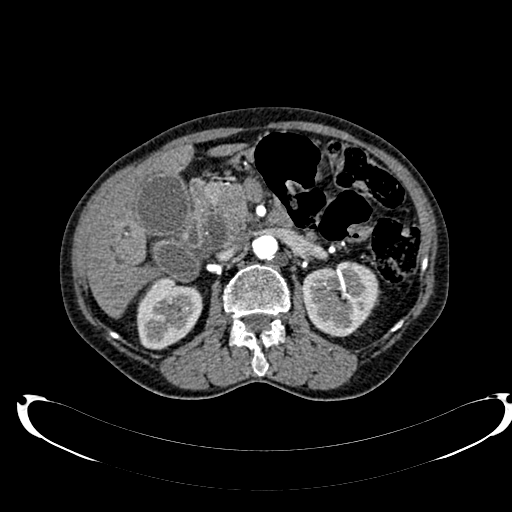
Picture 1: Axial slice of a contrast-enhanced CT, soft-tissue window (W 350, L 50).
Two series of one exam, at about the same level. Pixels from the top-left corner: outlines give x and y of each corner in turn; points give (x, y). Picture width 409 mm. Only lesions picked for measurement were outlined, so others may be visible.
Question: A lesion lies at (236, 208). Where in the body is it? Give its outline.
Answer: Pancreatic head mass, 33 × 22 mm, about 65 HU; <outline>226 185 237 185 243 193 248 214 246 220 242 222 234 222 230 220 219 207 220 190</outline>.
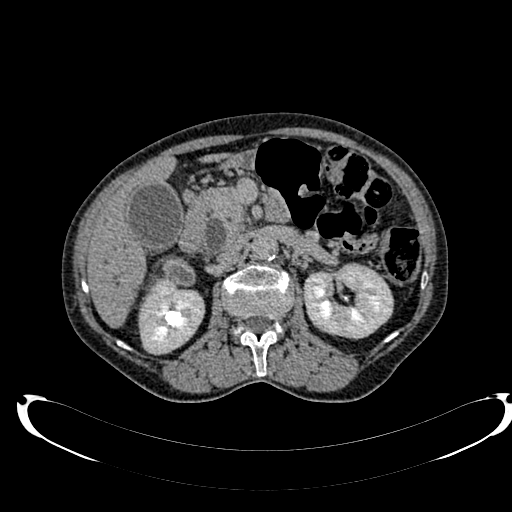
Picture 2: Axial slice of a contrast-enhanced CT, soft-tissue window (W 350, L 50).
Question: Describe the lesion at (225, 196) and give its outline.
Answer: Pancreatic head mass, 26 × 22 mm, mean 80 HU; <outline>225 188 231 188 239 193 242 211 239 217 234 217 231 215 224 215 216 211 215 207 215 197 220 190</outline>.
The pancreatic head mass measures 65 HU on picture 1 and 80 HU on picture 2.
Tissue diagnosis of the pancreatic head mass: ductal adenocarcinoma of the pancreas.